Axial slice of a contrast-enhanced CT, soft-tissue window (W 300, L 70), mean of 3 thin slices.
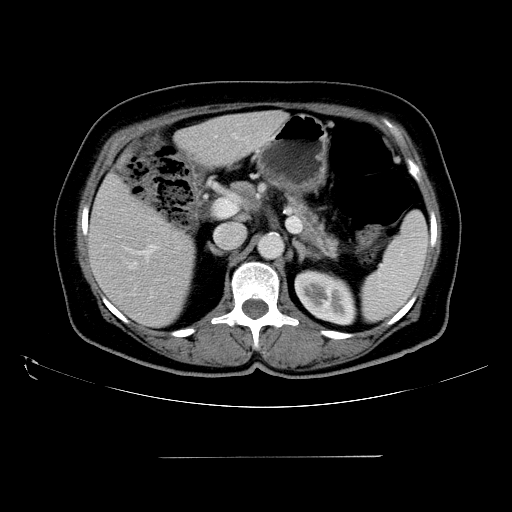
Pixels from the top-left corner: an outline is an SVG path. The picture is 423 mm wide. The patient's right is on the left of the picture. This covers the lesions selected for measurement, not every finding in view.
FINDINGS: Mesenteric lymph node: 14 mm in short axis; outline M237 180H245L251 182L255 188L256 198L260 204L259 209L255 210L248 208L241 195L229 189V183Z.